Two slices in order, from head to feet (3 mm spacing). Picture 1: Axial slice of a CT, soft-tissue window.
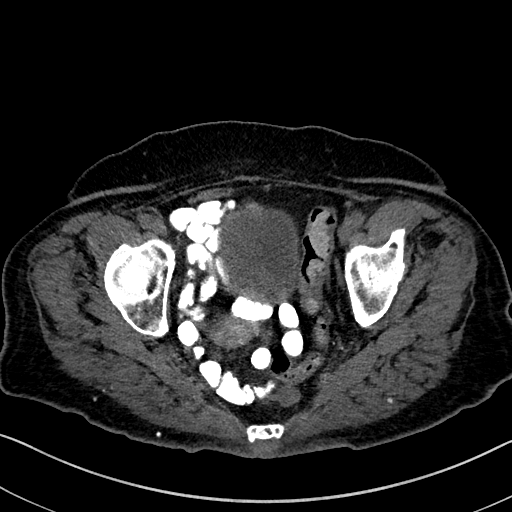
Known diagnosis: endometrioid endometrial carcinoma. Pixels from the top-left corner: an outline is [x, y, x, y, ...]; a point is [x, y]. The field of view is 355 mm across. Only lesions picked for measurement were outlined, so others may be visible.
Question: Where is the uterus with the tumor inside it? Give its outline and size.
Answer: Outline [223, 315, 232, 315, 257, 323, 260, 328, 256, 336, 241, 346, 226, 348, 210, 340, 200, 325, 204, 321], 4.2 cm in long axis.
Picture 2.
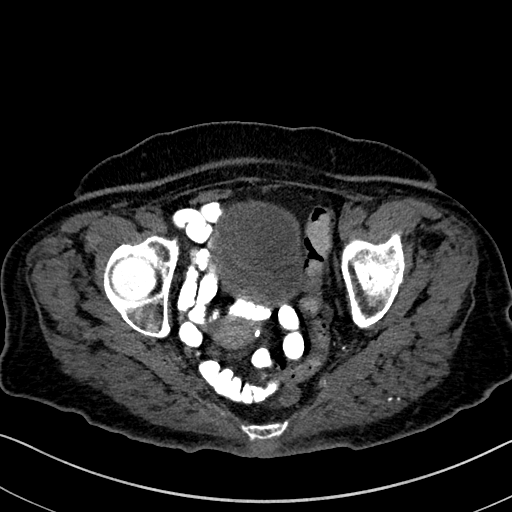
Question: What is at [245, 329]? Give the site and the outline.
Answer: Uterus, 4.1 × 2.3 cm; outline [226, 317, 238, 317, 260, 322, 263, 330, 260, 337, 245, 346, 229, 349, 218, 344, 204, 328].